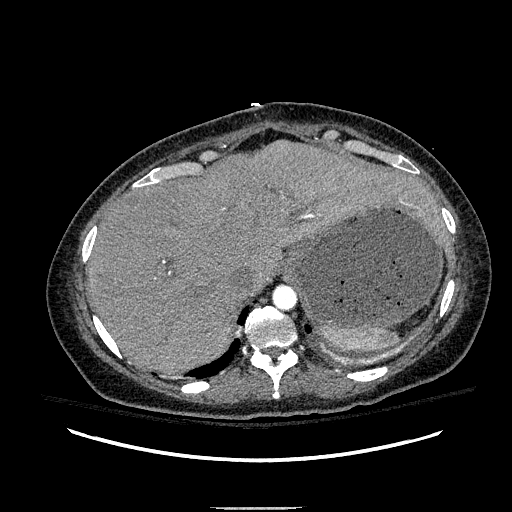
Picture 1: Axial slice of a contrast-enhanced CT, soft-tissue window (W 350, L 50).
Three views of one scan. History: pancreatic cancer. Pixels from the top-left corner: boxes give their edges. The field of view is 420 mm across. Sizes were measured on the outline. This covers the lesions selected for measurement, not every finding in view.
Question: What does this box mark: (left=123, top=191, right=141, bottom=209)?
Answer: Hepatic lesion, 16 × 15 mm, about 60 HU.
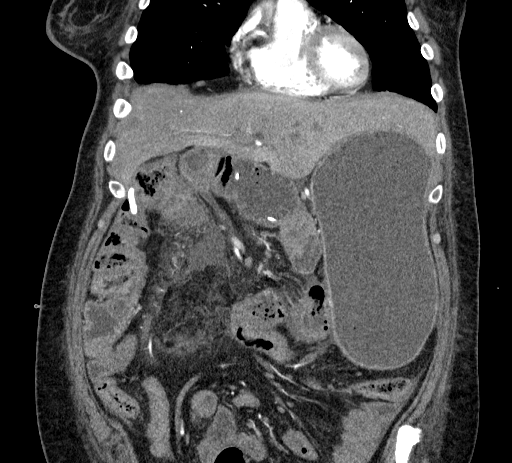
Picture 2: Coronal reformat of a contrast-enhanced CT, soft-tissue window (W 350, L 50).
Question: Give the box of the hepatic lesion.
Answer: Box (left=123, top=117, right=142, bottom=128), 16 × 10 mm, averaging 45 HU.
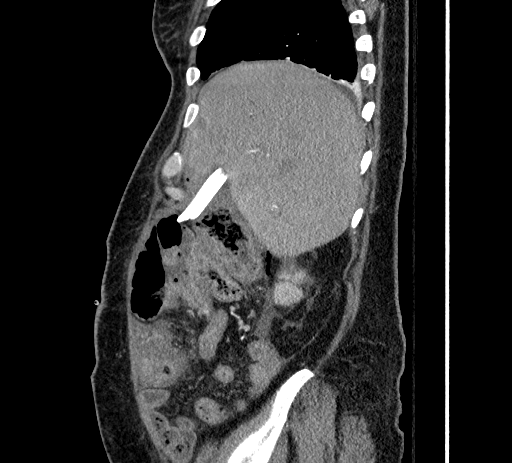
Picture 3: Sagittal reformat of a contrast-enhanced CT, soft-tissue window (W 350, L 50).
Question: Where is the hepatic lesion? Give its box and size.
Answer: Box (left=191, top=117, right=209, bottom=128), 15 × 10 mm, about 50 HU.
Whole hepatic lesion: 17 × 15 × 9 mm (long axis, short axis, height); volume about 1.3 mL.